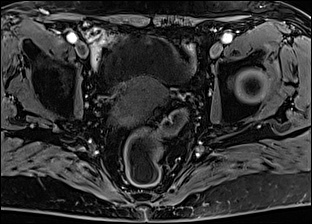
Picture 1: Axial slice of a post-contrast fat-suppressed T1-weighted MRI.
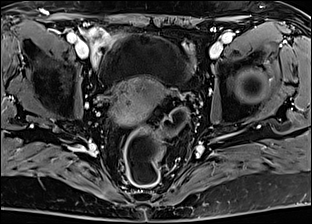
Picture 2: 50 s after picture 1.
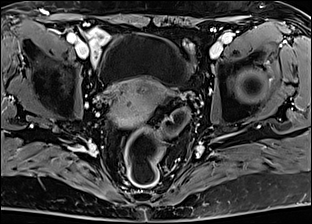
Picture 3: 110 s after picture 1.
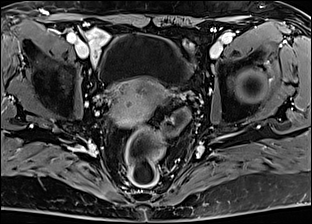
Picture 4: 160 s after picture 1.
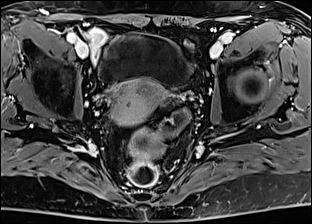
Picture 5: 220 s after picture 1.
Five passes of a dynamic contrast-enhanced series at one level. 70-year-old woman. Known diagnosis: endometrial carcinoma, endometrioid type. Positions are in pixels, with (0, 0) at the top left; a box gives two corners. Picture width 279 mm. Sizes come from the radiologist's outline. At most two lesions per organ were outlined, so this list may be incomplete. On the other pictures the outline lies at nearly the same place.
FINDINGS: Uterus: 36 mm in long axis; box x1=111 y1=89 x2=149 y2=126.
Signal of the uterus, relative to picture 1: 1.9× on picture 2, 2.1× on picture 3, 2.2× on picture 4 and 2.1× on picture 5.